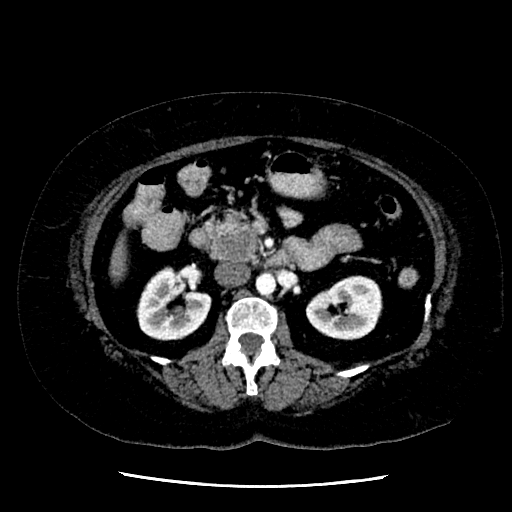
Picture 1: Contrast-enhanced CT (arterial phase), axial slice, soft-tissue window (W 300, L 70).
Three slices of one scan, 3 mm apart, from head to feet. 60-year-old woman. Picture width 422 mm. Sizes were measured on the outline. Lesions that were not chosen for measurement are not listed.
FINDINGS: Mass in the head of the pancreas: 3.5 × 2.6 cm, averaging 65 HU.
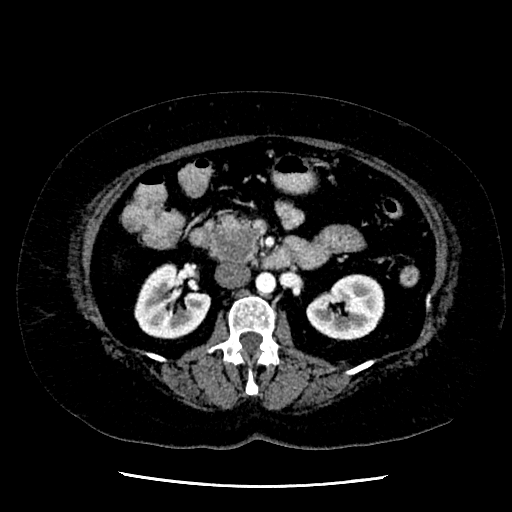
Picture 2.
FINDINGS: A mass in the head of the pancreas is seen (3.6 × 2.8 cm, mean 65 HU).
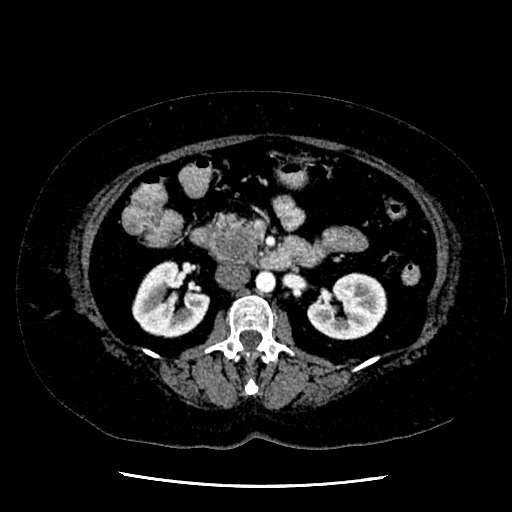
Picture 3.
FINDINGS: A mass in the head of the pancreas is seen (3.9 × 2.8 cm, averaging 60 HU).
IMPRESSION: The mass in the head of the pancreas proved to be pancreatic ductal adenocarcinoma.